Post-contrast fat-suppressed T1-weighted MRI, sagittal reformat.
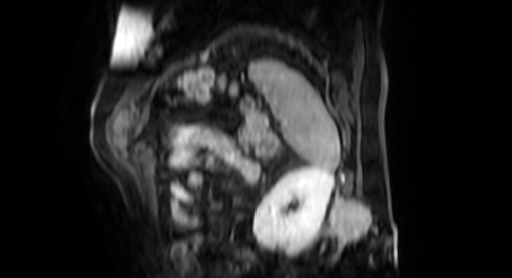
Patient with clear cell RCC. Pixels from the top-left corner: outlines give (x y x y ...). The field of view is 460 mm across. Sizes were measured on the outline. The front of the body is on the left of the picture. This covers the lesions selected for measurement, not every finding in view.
Measured lesions:
- Outer part of the tumor in the left kidney: 1.9 × 1.2 cm; outline (283 243 294 243 297 245 300 246 301 248 299 253 293 256 290 256 288 255 281 247 281 244)
- Mass in the posterior abdominal wall: 4.3 cm in long axis; outline (335 198 357 200 370 212 371 223 365 234 358 239 339 242 338 235 333 231 331 218)